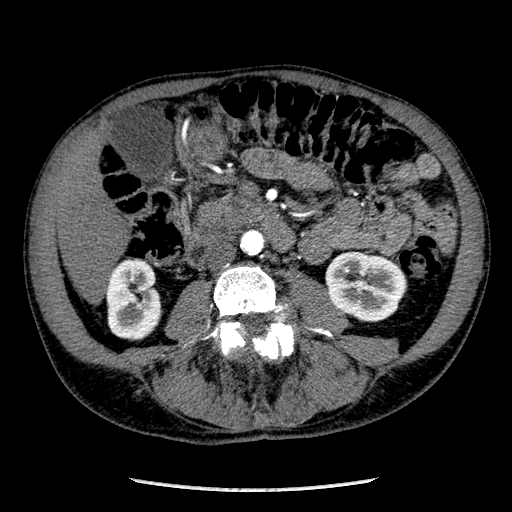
Contrast-enhanced CT (arterial phase), axial slice, soft-tissue window.
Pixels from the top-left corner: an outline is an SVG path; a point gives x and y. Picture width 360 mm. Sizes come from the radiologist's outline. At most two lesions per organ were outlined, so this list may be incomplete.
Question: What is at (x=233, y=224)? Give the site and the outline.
Answer: Tumor in the head of the pancreas, 4.4 × 2.8 cm; outline M228 195L253 207L258 214V222L231 236L201 223L198 217V207L212 198Z.
Pathology of the tumor in the head of the pancreas: ductal adenocarcinoma of the pancreas.